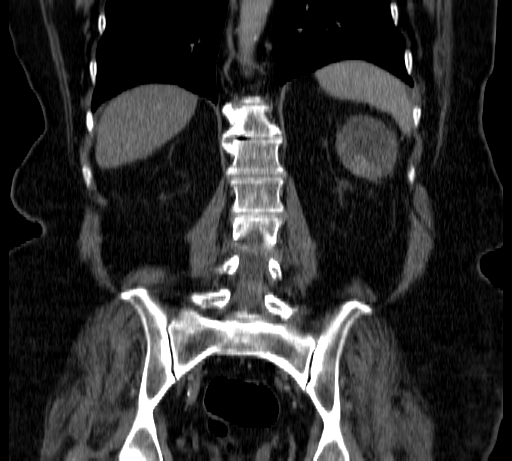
Contrast-enhanced CT, coronal reformat, soft-tissue window (W 450, L 110).
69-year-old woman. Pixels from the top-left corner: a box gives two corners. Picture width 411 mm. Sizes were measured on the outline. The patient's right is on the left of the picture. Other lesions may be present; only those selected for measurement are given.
[{"finding": "mass in the left kidney", "details": "56 × 47 mm, mean 30 HU", "box": "x1=336 y1=112 x2=397 y2=177"}]